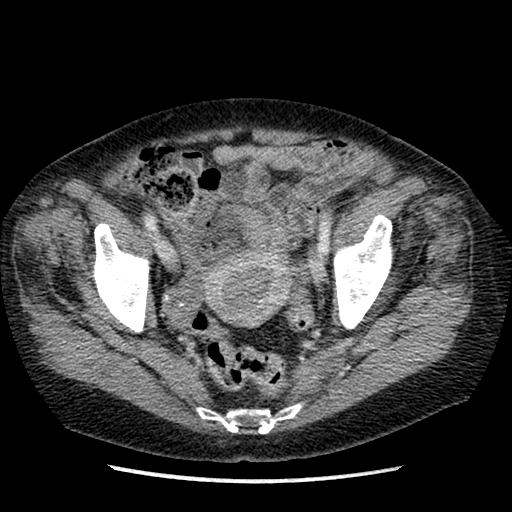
Axial slice of a contrast-enhanced CT (venous phase), soft-tissue window (W 350, L 50).
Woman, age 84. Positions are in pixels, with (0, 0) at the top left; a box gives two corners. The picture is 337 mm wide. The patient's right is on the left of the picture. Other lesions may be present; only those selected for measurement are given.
- Tumor in the uterus: 42 mm in long axis, averaging 70 HU; box x1=219 y1=265 x2=276 y2=316
The tumor in the uterus proved to be endometrioid endometrial carcinoma.